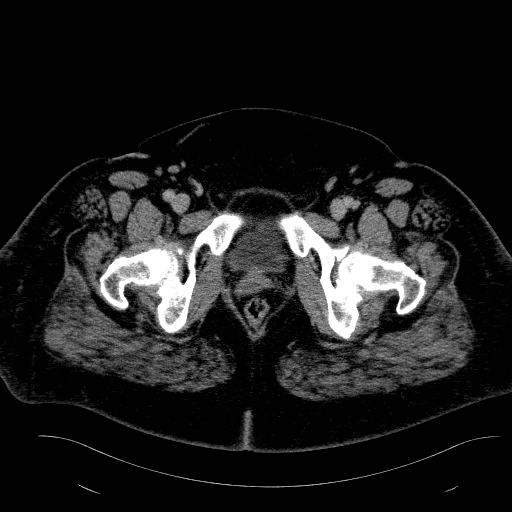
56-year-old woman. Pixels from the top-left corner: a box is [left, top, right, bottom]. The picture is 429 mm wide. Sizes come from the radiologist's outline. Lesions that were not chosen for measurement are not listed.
Outlined region in the uterus: 20 × 9 mm, mean 30 HU; box [239, 279, 261, 291].
Axial slice of a CT, soft-tissue window (W 300, L 70).